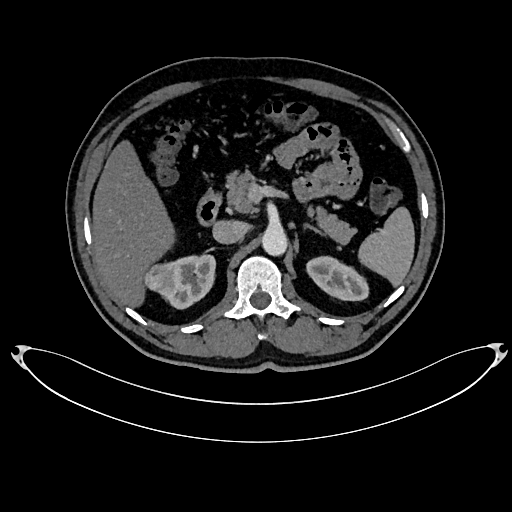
Picture 1: Contrast-enhanced CT (arterial phase), axial slice, soft-tissue window (W 400, L 90). 463 mm wide.
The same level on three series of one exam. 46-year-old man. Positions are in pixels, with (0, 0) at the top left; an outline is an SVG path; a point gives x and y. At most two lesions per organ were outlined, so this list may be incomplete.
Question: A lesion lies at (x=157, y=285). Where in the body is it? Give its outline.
Answer: Mass in the right kidney, 2.4 cm in long axis, averaging 105 HU; outline M161 266L168 271L169 280L162 288L153 290L145 284V277L152 267Z.
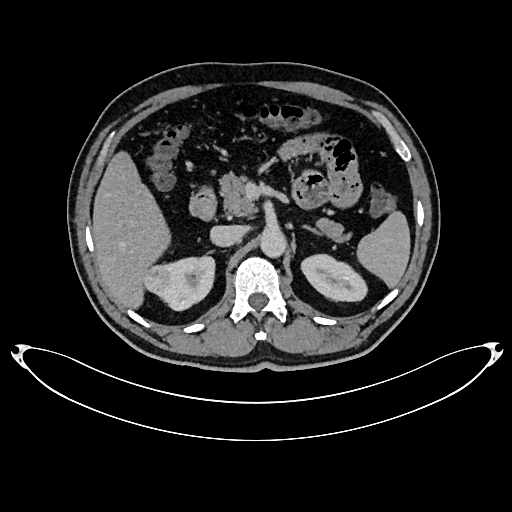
Picture 2: Axial slice of a venous-phase CT, soft-tissue window (W 350, L 50). 467 mm wide.
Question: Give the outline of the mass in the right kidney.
Answer: Outline M157 265H163L170 268L172 272L173 283L168 291L160 293L154 292L146 288L144 277L146 271L151 267Z, 2.8 cm in long axis, averaging 100 HU.
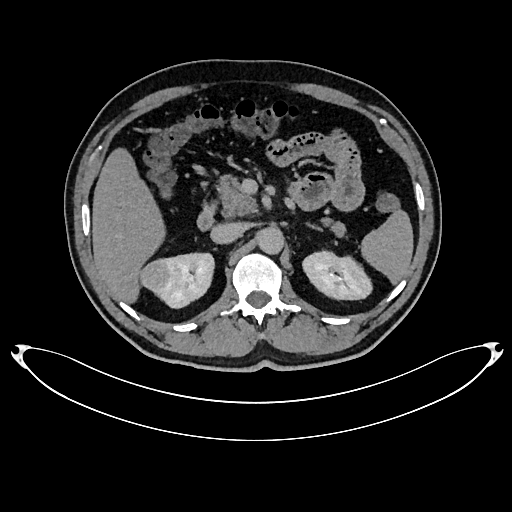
Picture 3: Axial slice of a contrast-enhanced CT (delayed phase), soft-tissue window (W 350, L 50). 467 mm wide.
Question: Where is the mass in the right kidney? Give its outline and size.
Answer: Outline M154 263H162L168 270L169 274L167 282L160 289L156 290L149 288L143 282L141 273L148 265Z, 2.6 cm in long axis, mean 80 HU.
Mean attenuation of the mass in the right kidney: 105 HU on picture 1 (arterial phase), 100 HU on picture 2 (venous phase) and 80 HU on picture 3 (delayed phase).
The mass in the right kidney proved to be clear cell renal cell carcinoma.